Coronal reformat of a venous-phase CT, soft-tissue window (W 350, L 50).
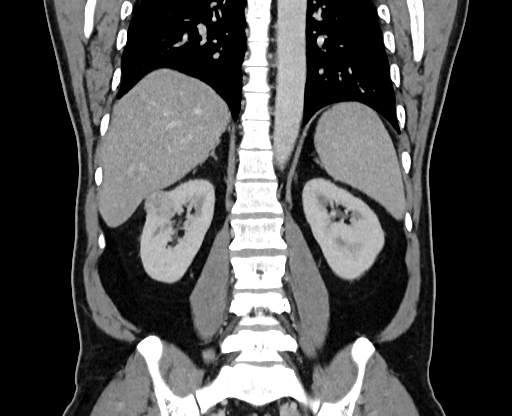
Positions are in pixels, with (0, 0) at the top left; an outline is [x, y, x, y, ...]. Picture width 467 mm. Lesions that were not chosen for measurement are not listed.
FINDINGS: A mass in the right kidney is seen (30 × 26 mm, mean 90 HU); outline [156, 191, 167, 192, 175, 201, 173, 214, 169, 216, 151, 215, 146, 211, 144, 206, 146, 196].
IMPRESSION: The mass in the right kidney proved to be clear cell RCC.